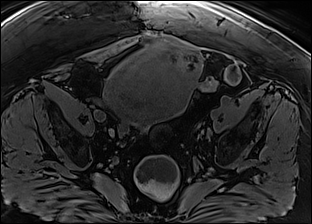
Picture 1: Axial slice of a post-contrast fat-suppressed T1-weighted MRI.
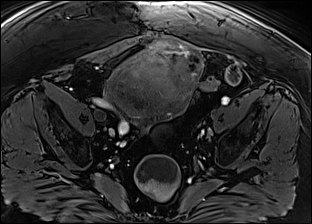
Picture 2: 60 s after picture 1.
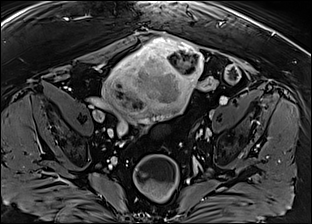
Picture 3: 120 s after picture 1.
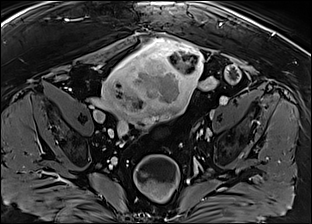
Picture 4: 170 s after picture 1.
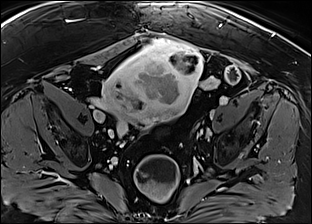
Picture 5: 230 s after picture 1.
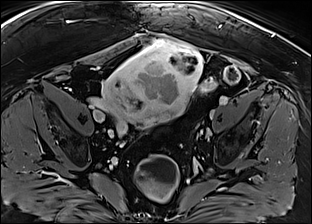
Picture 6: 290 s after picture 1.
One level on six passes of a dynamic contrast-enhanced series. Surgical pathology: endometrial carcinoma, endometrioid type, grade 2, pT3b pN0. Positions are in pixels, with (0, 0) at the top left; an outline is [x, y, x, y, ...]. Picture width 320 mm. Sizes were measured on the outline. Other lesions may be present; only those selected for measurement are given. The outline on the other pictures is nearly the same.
- Uterus with the tumor inside it: 11.1 × 8.1 cm; outline [156, 40, 171, 40, 201, 54, 203, 67, 184, 112, 166, 124, 153, 126, 147, 122, 128, 122, 103, 98, 102, 88, 105, 79, 127, 59]
Compared with picture 1, the uterus with the tumor inside it has a signal of 1.3× on picture 2, 2.4× on picture 3, 2.5× on picture 4, 2.5× on picture 5 and 2.6× on picture 6.